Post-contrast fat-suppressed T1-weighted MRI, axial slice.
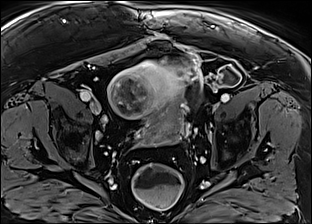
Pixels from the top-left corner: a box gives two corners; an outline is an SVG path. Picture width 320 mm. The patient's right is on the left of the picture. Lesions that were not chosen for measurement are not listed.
FINDINGS:
1. Pelvic lymph node: 10 × 9 mm; box x1=100 y1=114 x2=108 y2=123.
2. The picture shows the uterus with the tumor inside it, 118 × 93 mm; outline M189 52L198 54L203 61L200 69L203 74V87L200 89L197 81L193 80L185 90V108L180 139L169 145L132 148L139 140L143 118H122L113 111L107 97L109 82L120 71L145 60L180 57Z.
IMPRESSION: The tumor in the uterus proved to be endometrioid adenocarcinoma of the endometrium.